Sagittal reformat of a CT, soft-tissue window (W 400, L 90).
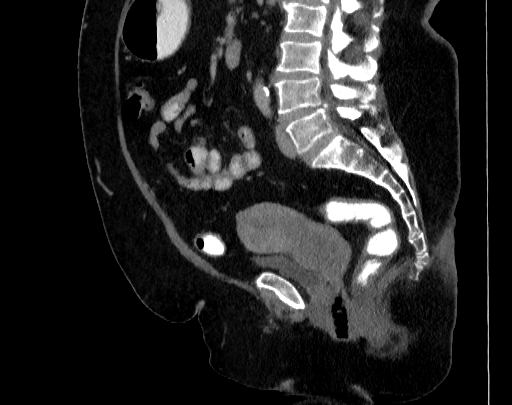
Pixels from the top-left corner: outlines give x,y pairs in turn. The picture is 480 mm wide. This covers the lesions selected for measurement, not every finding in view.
FINDINGS: The picture shows the tumor-bearing uterus, 116 × 52 mm; outline (258,203,276,203,303,213,317,223,333,226,349,244,351,250,343,276,323,276,309,266,300,265,289,252,252,252,239,239,237,213).
IMPRESSION: Tissue diagnosis of the tumor in the uterus: endometrioid adenocarcinoma of the endometrium.